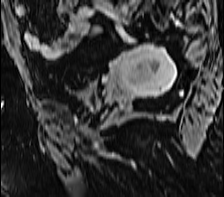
Sagittal reformat of a post-contrast fat-suppressed T1-weighted MRI.
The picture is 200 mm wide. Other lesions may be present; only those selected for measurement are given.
- Tumor-bearing uterus: 68 × 48 mm
Tissue diagnosis of the tumor in the uterus: endometrioid endometrial carcinoma.